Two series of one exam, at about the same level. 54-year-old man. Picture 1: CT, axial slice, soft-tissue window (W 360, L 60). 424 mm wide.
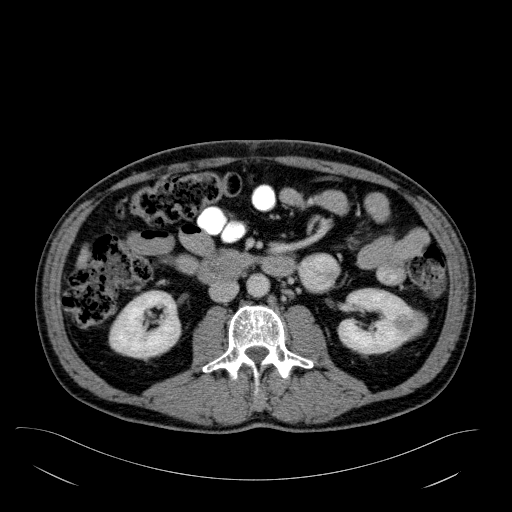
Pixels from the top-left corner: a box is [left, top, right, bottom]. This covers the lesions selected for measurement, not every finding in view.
FINDINGS: The picture shows a mass in the left kidney, 29 × 22 mm, about 80 HU; box [393, 310, 427, 336].
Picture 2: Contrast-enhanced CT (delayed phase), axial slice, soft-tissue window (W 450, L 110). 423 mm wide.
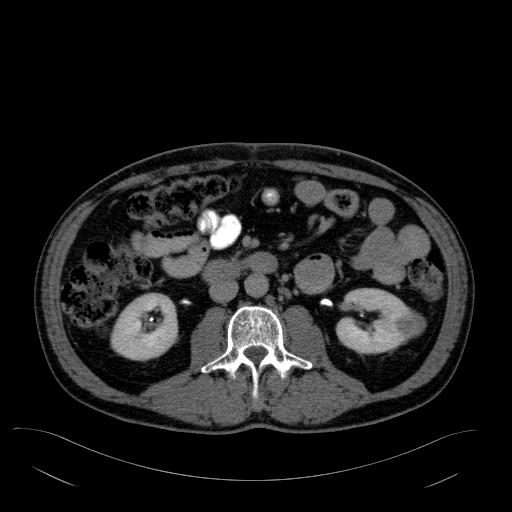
FINDINGS: The picture shows a mass in the left kidney, 26 × 22 mm, averaging 75 HU; box [395, 312, 425, 337].
Mean attenuation of the mass in the left kidney: 80 HU on picture 1 and 75 HU on picture 2 (delayed phase).
IMPRESSION: The mass in the left kidney proved to be renal cell carcinoma of the clear cell type.